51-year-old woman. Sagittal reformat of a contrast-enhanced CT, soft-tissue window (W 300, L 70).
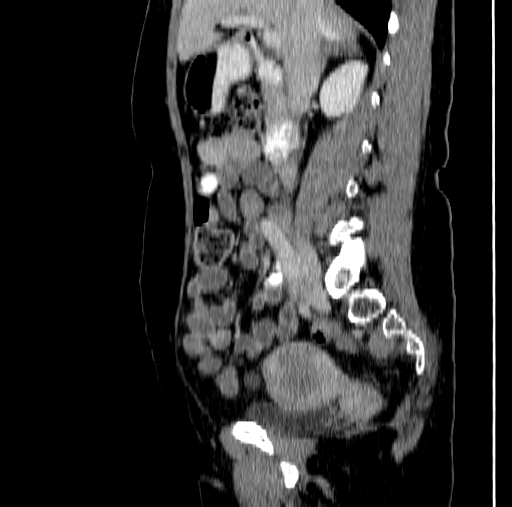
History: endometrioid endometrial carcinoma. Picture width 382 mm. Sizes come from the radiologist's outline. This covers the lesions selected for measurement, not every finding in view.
Uterus (wall and tumor together) (part 1 of 2): 15 × 12 mm. The uterus (wall and tumor together) (part 2 of 2) is seen (96 × 54 mm, about 70 HU).